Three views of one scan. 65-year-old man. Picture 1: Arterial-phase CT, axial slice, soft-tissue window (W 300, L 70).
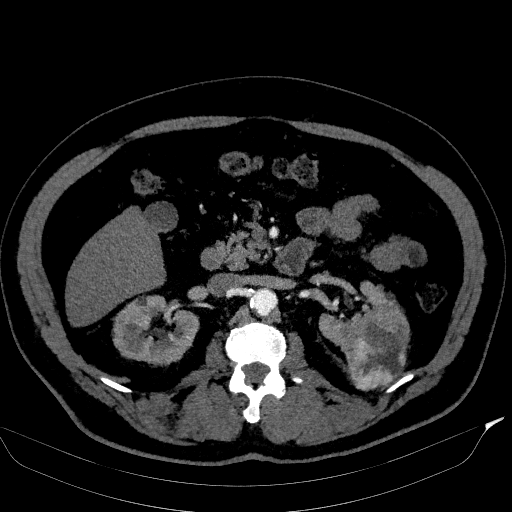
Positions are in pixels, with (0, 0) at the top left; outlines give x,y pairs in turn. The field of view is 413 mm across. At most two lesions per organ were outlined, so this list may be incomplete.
[{"finding": "tumor in the left kidney", "details": "80 × 53 mm", "outline": "(382,293,398,303,406,317,409,329,406,358,401,372,389,383,364,390,354,384,343,350,344,332,352,317,366,311,371,296)"}]
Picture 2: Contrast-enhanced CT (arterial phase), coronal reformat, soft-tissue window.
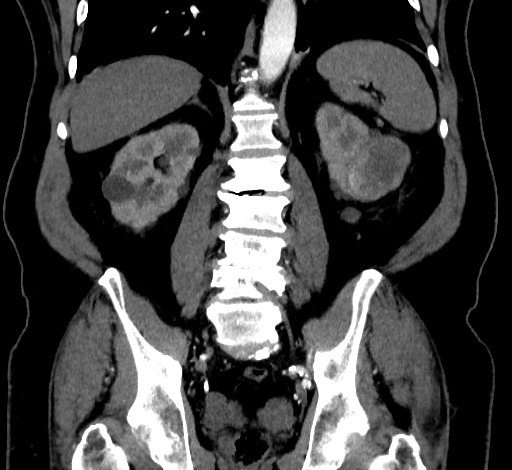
[{"finding": "tumor in the left kidney", "details": "60 mm in long axis", "outline": "(368,129,376,129,381,134,401,138,410,154,408,166,399,183,375,200,363,200,348,190,348,178,342,167,346,152,355,138)"}]
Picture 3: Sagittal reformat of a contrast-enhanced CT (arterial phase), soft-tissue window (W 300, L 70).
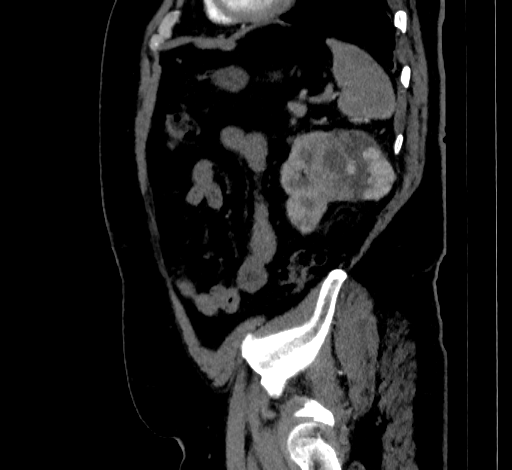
[{"finding": "tumor in the left kidney", "details": "87 mm in long axis", "outline": "(334,129,363,131,384,153,395,179,388,191,379,200,333,200,313,197,302,190,304,179,301,168,291,159,294,143)"}]
Over the whole scan the tumor in the left kidney measures 81 × 54 × 58 mm (long axis, short axis, height), about 130 mL.
Pathology of the tumor in the left kidney: renal cell carcinoma of the clear cell type.